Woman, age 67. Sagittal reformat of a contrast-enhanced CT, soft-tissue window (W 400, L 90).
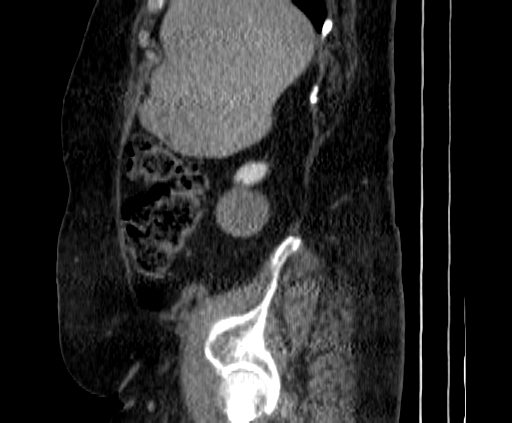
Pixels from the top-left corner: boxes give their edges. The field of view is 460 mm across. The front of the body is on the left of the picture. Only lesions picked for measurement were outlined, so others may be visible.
[{"finding": "mass in the right kidney", "details": "5.0 × 4.6 cm, about 60 HU", "box": "(left=215, top=186, right=269, bottom=236)"}]